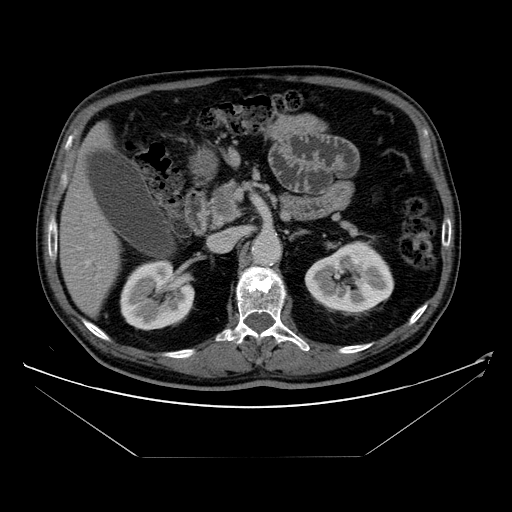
Picture 1: Axial slice of a contrast-enhanced CT, soft-tissue window (W 400, L 90).
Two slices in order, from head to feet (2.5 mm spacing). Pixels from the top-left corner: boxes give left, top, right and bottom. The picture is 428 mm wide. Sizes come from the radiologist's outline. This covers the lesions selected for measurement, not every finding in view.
Measured lesion:
- Mass in the head of the pancreas: 2.9 × 1.6 cm, about 65 HU; <box>211 188 235 218</box>
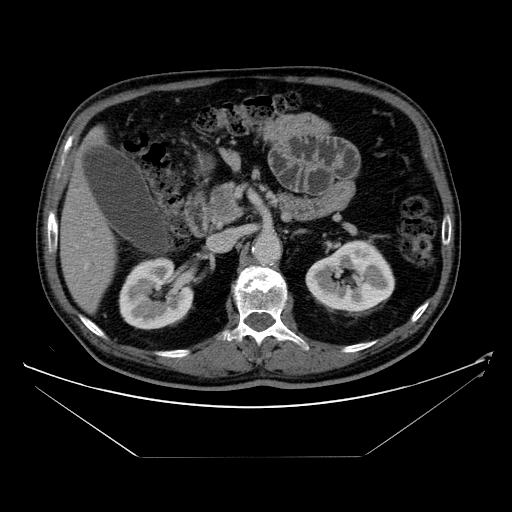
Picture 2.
- Mass in the head of the pancreas: 3.0 × 2.1 cm, averaging 75 HU; <box>209 187 238 220</box>
Tissue diagnosis of the mass in the head of the pancreas: pancreatic ductal adenocarcinoma.